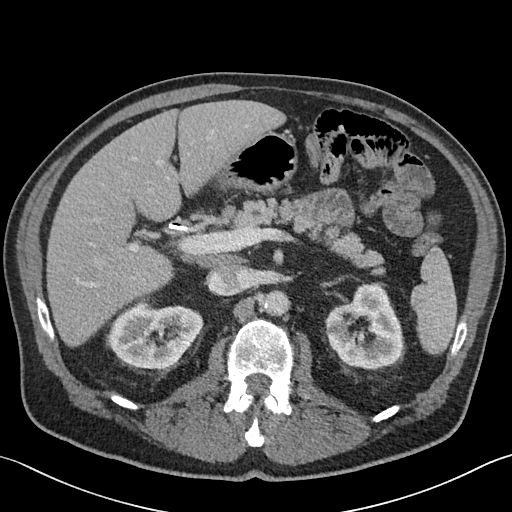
Picture 1: Axial slice of a CT, soft-tissue window (W 400, L 40).
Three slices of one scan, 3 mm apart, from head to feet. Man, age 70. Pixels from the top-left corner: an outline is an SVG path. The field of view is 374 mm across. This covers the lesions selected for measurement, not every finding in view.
FINDINGS: The picture shows a peripancreatic lymph node, 50 × 11 mm, averaging 65 HU; outline M215 252L232 259L243 256L247 259L243 264L208 266L197 258L180 257Z.
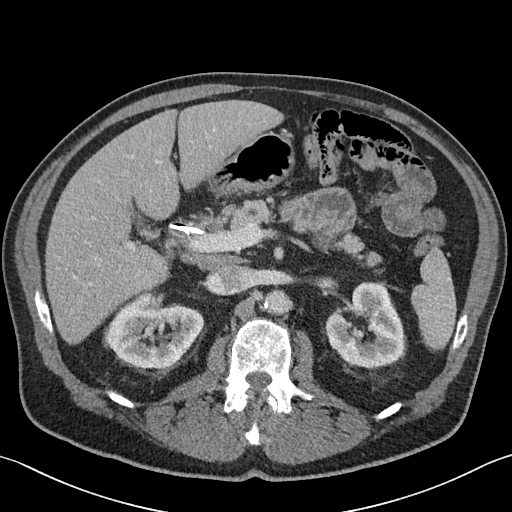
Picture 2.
FINDINGS: Peripancreatic lymph node: 46 × 12 mm, mean 65 HU; outline M214 252L243 257L245 260L241 265L209 268L183 257Z.
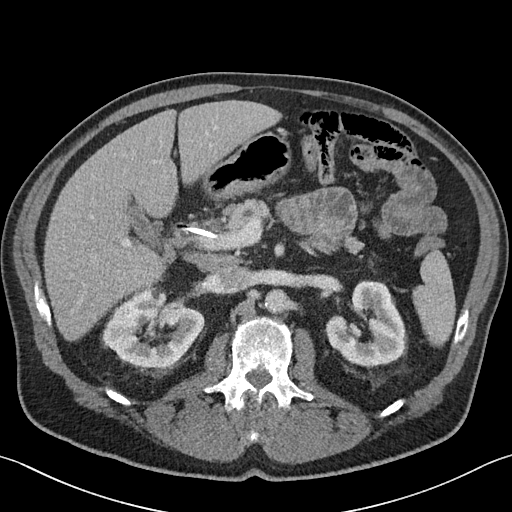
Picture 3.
FINDINGS: Peripancreatic lymph node: 13 mm in short axis, about 65 HU; outline M217 253L244 260L238 266L210 270L198 267L186 256Z.